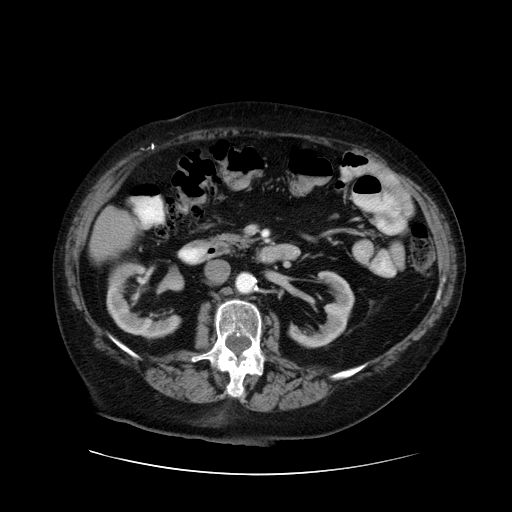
Picture 1: Contrast-enhanced CT, axial slice, soft-tissue window (W 350, L 50).
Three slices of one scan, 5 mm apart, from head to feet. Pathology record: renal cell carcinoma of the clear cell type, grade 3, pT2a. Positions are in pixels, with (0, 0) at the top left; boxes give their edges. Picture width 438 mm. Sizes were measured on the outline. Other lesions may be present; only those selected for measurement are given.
- Edge of the tumor in the right kidney: 2.9 cm in long axis; box (left=108, top=261, right=137, bottom=287)
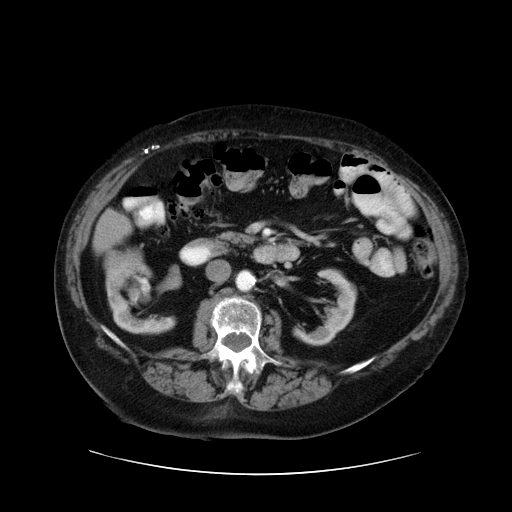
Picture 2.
- Edge of the tumor in the right kidney: 4.5 × 3.1 cm; box (left=103, top=246, right=145, bottom=292)
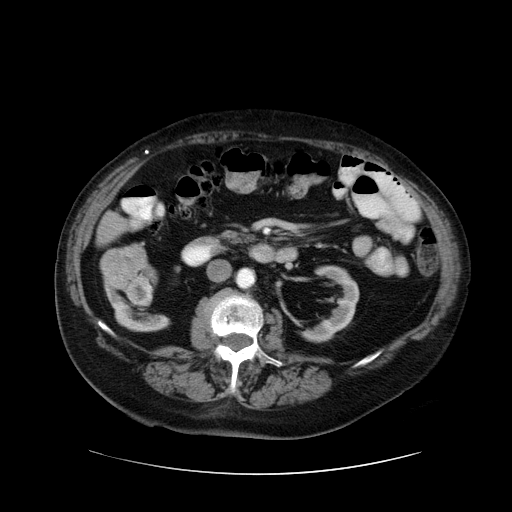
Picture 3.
- Tumor in the right kidney: 5.2 × 4.2 cm; box (left=101, top=244, right=158, bottom=289)